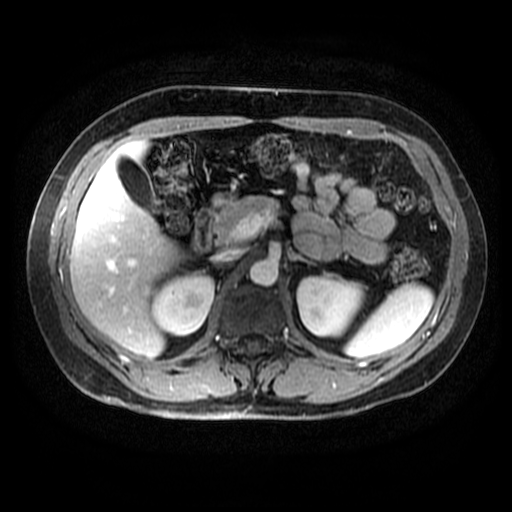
Picture 1: Axial slice of a post-contrast fat-suppressed T1-weighted MRI.
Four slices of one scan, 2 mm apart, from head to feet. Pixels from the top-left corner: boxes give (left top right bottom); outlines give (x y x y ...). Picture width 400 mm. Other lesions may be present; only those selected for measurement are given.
- Outer part of the mass in the right kidney: 1.1 × 0.7 cm; box (142 284 150 296)
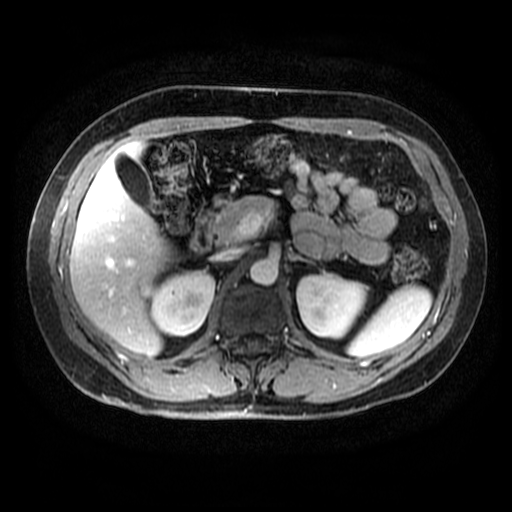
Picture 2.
- Outer part of the mass in the right kidney: 1.8 cm in long axis; outline (151 275 152 278 152 292 149 296 142 296 140 293 139 281 142 277)
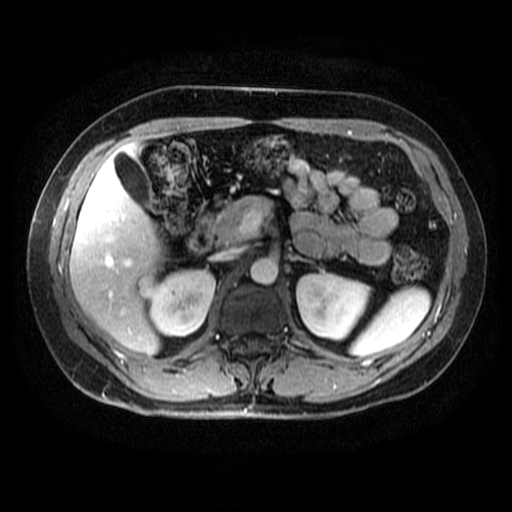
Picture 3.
- Outer part of the mass in the right kidney: 2.5 × 1.4 cm; outline (155 268 157 271 155 289 150 297 144 298 140 294 139 281 145 272)
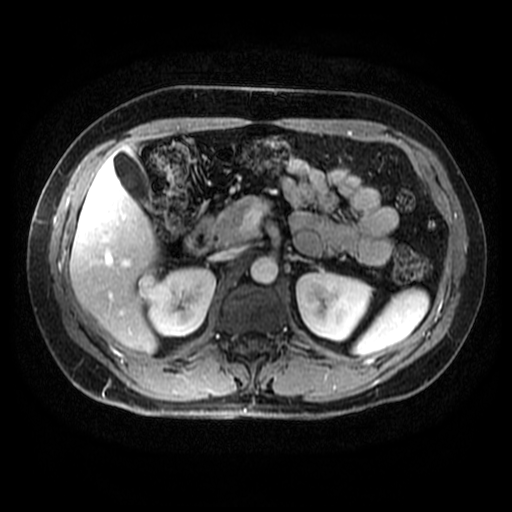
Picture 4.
- Mass in the right kidney: 3.3 × 1.7 cm; outline (154 266 160 266 163 272 161 284 158 291 153 297 147 300 138 301 138 285 142 274 147 269)
Tissue diagnosis of the mass in the right kidney: renal cell carcinoma of the clear cell type.